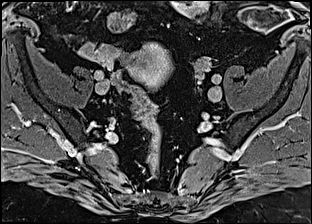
Post-contrast fat-suppressed T1-weighted MRI, axial slice.
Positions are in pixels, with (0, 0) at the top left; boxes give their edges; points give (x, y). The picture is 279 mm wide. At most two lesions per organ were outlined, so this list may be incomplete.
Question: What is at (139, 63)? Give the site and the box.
Answer: Edge of the uterus, 52 mm in long axis; box (left=119, top=41, right=175, bottom=92).